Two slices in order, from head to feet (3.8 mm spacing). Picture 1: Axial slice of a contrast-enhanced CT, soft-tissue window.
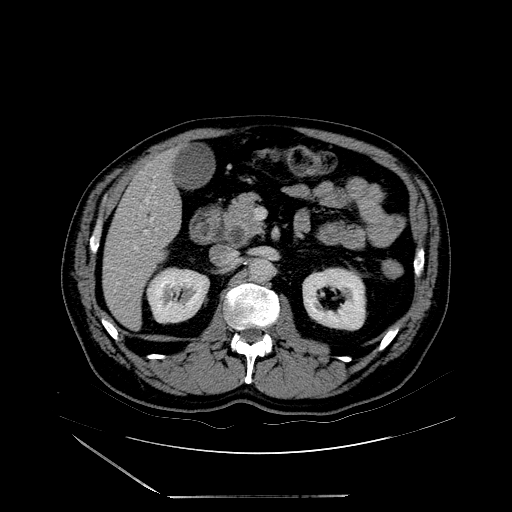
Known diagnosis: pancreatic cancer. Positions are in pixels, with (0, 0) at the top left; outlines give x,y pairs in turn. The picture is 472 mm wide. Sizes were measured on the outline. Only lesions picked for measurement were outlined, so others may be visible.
- Tumor in the pancreas: 2.2 cm in long axis; outline (239,224,244,230,245,239,241,246,235,247,227,241,226,232,231,226)
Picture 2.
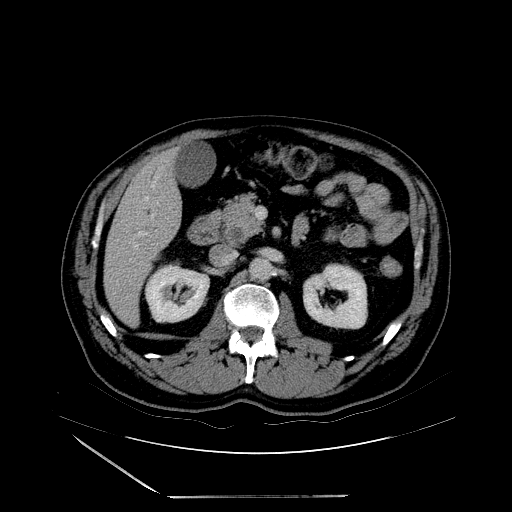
- Tumor in the pancreas: 2.1 × 1.8 cm; outline (233,225,236,225,240,226,242,230,243,239,239,246,232,247,229,246,226,241,225,234,226,229,229,227)